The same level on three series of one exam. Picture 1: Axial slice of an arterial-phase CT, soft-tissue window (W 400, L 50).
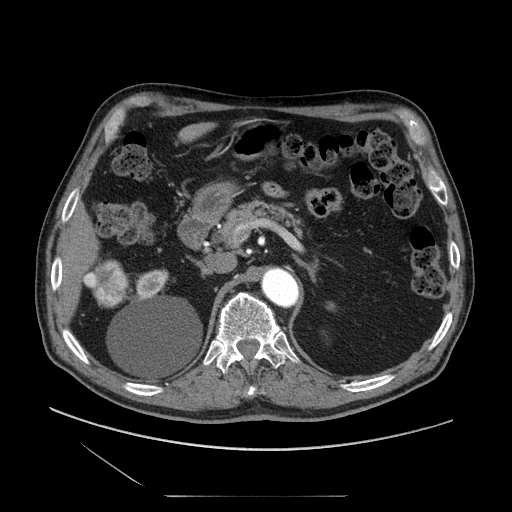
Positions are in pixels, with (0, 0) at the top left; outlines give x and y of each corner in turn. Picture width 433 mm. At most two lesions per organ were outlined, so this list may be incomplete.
- Tumor in the right kidney: 4.2 × 4.0 cm, averaging 85 HU; <outline>107 259 113 259 119 262 126 273 128 282 128 290 125 301 110 308 103 307 97 303 91 290 84 285 82 279 85 272</outline>
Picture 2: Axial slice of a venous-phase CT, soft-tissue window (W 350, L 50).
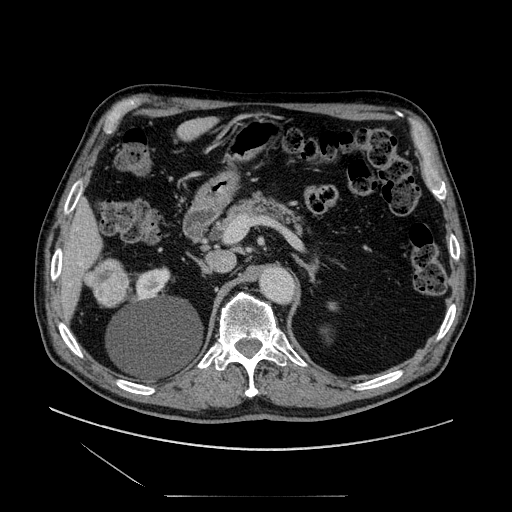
- Tumor in the right kidney: 4.2 × 4.0 cm, averaging 90 HU; <outline>107 258 116 259 123 264 129 281 129 286 125 297 121 302 112 307 106 307 100 305 89 287 85 285 83 280 84 276 99 262</outline>
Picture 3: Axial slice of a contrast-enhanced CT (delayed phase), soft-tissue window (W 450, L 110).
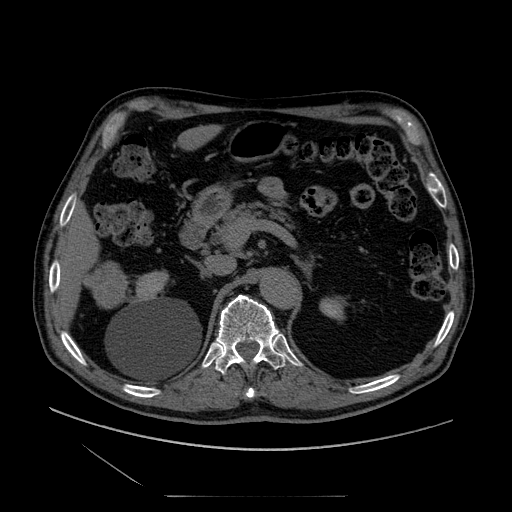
- Tumor in the right kidney: 4.1 × 3.7 cm, about 55 HU; <outline>107 260 117 262 126 278 126 292 124 299 119 304 110 308 104 308 97 304 90 290 83 283 85 274 99 263</outline>
- Left adrenal lesion: 1.8 cm in long axis, mean 20 HU; <outline>299 261 305 261 311 265 312 271 311 277 309 279 304 274 299 266 298 263</outline>
The tumor in the right kidney measures 85 HU on picture 1 (arterial phase), 90 HU on picture 2 (venous phase) and 55 HU on picture 3 (delayed phase).
Tissue diagnosis of the tumor in the right kidney: renal cell carcinoma of the clear cell type.